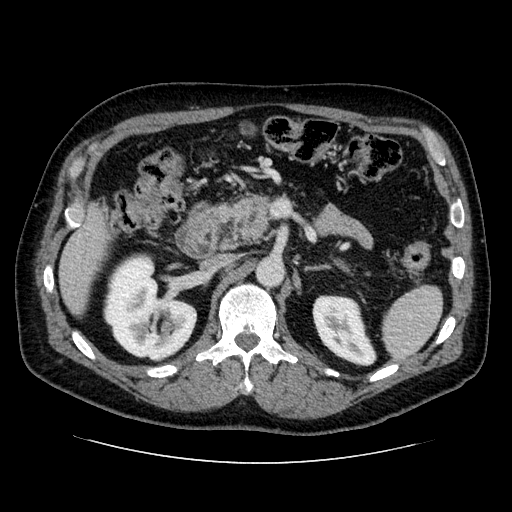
Picture 1: Axial slice of a contrast-enhanced CT (venous phase), soft-tissue window (W 350, L 50).
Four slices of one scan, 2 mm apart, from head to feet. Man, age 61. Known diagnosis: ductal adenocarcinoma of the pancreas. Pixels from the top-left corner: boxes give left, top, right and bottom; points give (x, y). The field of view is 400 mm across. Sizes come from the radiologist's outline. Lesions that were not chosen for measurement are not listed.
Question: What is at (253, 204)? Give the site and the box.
Answer: Edge of the tumor in the head of the pancreas, 11 × 10 mm; <box>249 197 262 208</box>.
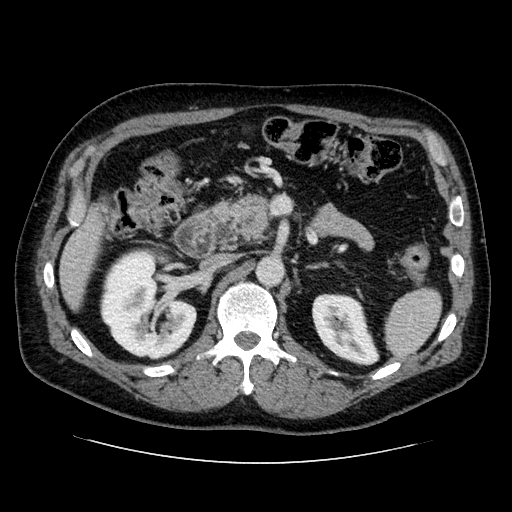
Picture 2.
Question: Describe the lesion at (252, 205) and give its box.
Answer: Outer part of the tumor in the head of the pancreas, 15 × 13 mm; <box>247 194 264 210</box>.
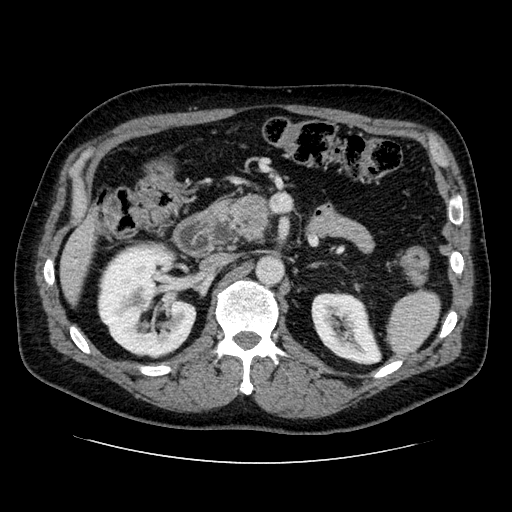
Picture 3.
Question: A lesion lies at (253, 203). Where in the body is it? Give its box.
Answer: Edge of the tumor in the head of the pancreas, 18 × 17 mm; <box>243 194 264 215</box>.
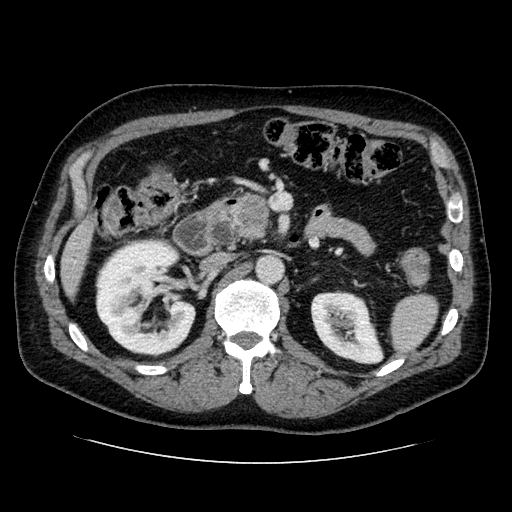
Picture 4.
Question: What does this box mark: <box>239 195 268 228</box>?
Answer: Tumor in the head of the pancreas, 27 × 24 mm.